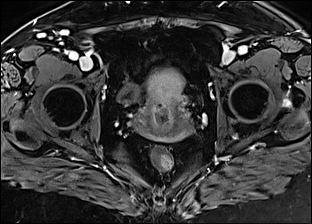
Axial slice of a post-contrast fat-suppressed T1-weighted MRI.
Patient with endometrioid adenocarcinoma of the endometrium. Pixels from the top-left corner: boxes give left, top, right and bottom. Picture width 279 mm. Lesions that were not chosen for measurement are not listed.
The uterus is seen (6.1 × 3.4 cm); <box>146 66 183 133</box>.